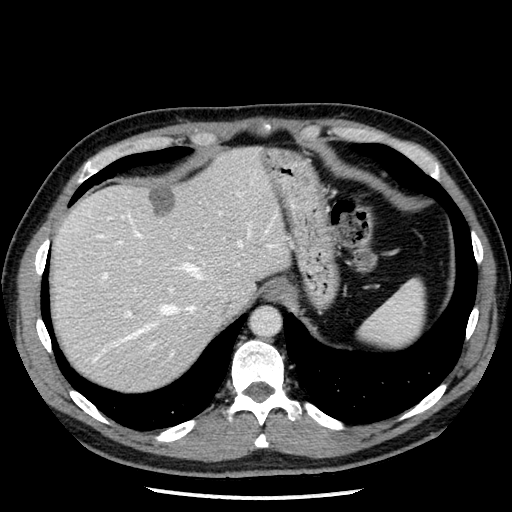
Picture 1: Venous-phase CT, axial slice, soft-tissue window (W 350, L 50).
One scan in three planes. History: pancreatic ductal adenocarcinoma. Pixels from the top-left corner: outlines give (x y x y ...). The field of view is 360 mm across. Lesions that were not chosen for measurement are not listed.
- Lesion in the liver: 2.5 × 2.0 cm, mean 40 HU; outline (157 184 167 184 169 185 172 188 175 196 175 203 173 210 170 213 162 217 158 217 153 214 148 195 149 190)
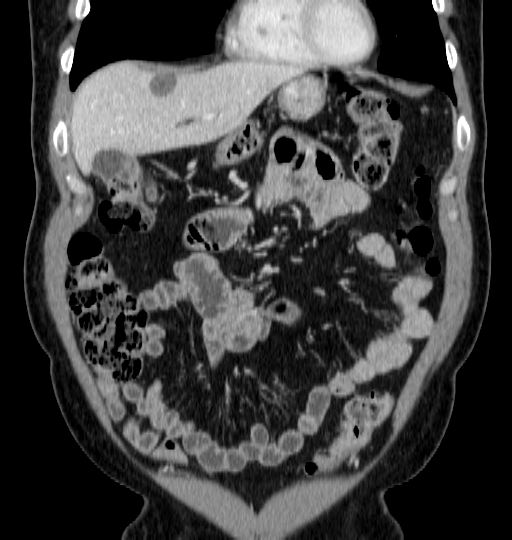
Picture 2: Coronal reformat of a contrast-enhanced CT (venous phase), soft-tissue window (W 350, L 50).
- Lesion in the liver: 2.2 × 1.8 cm, averaging 40 HU; outline (173 71 178 78 172 92 165 98 157 98 151 93 148 84 151 77 155 74)
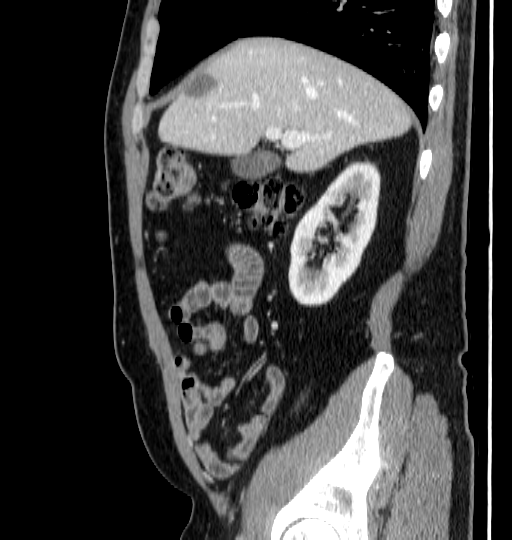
Picture 3: Venous-phase CT, sagittal reformat, soft-tissue window (W 350, L 50).
- Lesion in the liver: 2.5 × 1.7 cm, about 45 HU; outline (196 74 210 74 214 76 217 83 217 87 201 98 188 98 183 92 184 86)
Whole lesion in the liver: 2.5 × 2.0 cm across and 2.0 cm from top to bottom; volume about 4.5 mL.